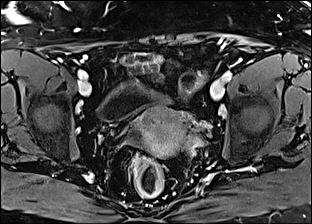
Picture 1: Post-contrast fat-suppressed T1-weighted MRI, axial slice.
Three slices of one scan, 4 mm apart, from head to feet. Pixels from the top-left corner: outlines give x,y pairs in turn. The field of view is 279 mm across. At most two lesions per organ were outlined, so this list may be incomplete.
FINDINGS: The picture shows the uterus (wall and tumor together), 4.9 × 4.0 cm; outline (154,106,165,106,176,112,185,129,185,139,181,149,169,157,152,155,145,146,136,125,140,114).
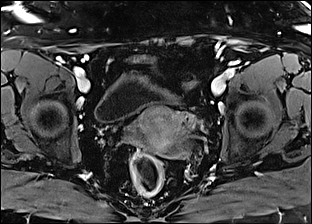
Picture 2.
FINDINGS: The uterus (wall and tumor together) is seen (4.5 × 3.5 cm); outline (162,105,170,108,177,113,181,121,183,137,180,144,171,151,162,152,152,149,139,127,138,121,141,114,151,106).
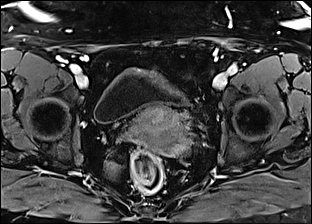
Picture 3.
FINDINGS: Uterus: 3.7 × 3.3 cm; outline (156,105,166,106,171,108,176,113,179,122,179,127,176,134,170,140,163,142,157,142,149,138,140,123,141,114,145,109).
IMPRESSION: Tissue diagnosis of the tumor in the uterus: endometrial carcinoma, endometrioid type.